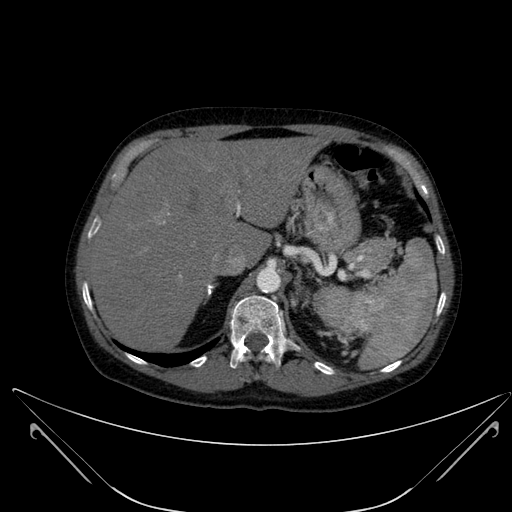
Picture 1: Contrast-enhanced CT, axial slice, soft-tissue window, mean of 3 thin slices.
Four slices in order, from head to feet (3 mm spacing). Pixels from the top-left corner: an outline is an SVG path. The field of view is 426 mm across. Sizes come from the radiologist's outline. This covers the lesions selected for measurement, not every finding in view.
FINDINGS: The picture shows the outer part of the tumor in the left kidney, 47 mm in long axis; outline M375 286L379 288L382 296L383 306L381 310L374 314L370 331L367 333L356 331L346 332L340 330V325L347 316L354 293L367 287Z.
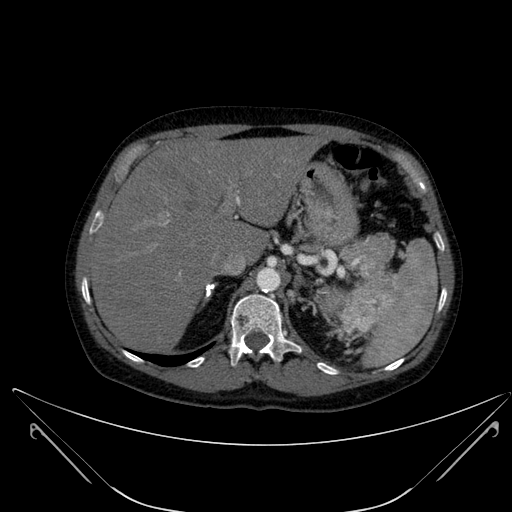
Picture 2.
FINDINGS: The outer part of the tumor in the left kidney is seen (65 × 37 mm); outline M366 261H373L379 263L384 271L387 288L394 298L393 303L367 333L364 334L354 331L347 334L342 328L339 312L350 292L361 281L362 265Z.
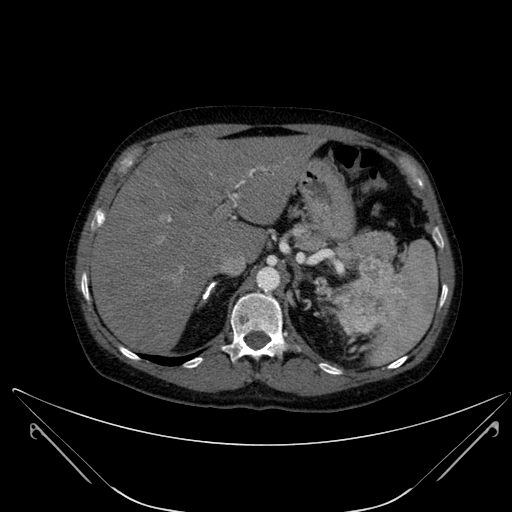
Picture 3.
FINDINGS: Edge of the tumor in the left kidney: 70 × 50 mm; outline M371 257L387 261L393 268L399 295L395 313L373 330L347 334L337 320L333 298L342 285L357 278L360 263L364 259Z.
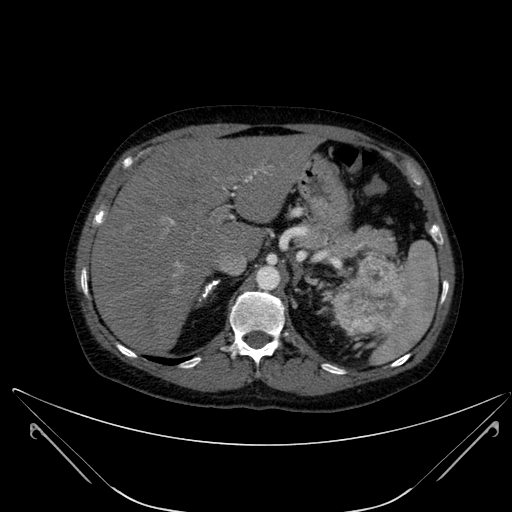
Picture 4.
FINDINGS: Tumor in the left kidney: 71 × 57 mm; outline M368 255L381 257L394 264L405 297L403 309L393 326L383 333L347 334L336 322L332 307L333 293L341 282L355 276L364 257Z.
IMPRESSION: The tumor in the left kidney proved to be clear cell renal cell carcinoma.